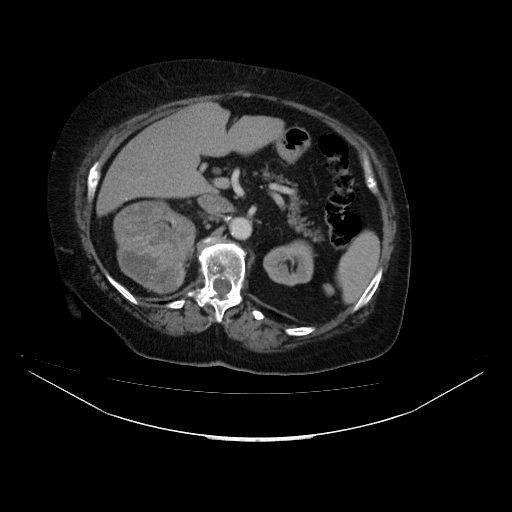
Picture 1: Contrast-enhanced CT, axial slice, soft-tissue window (W 400, L 50).
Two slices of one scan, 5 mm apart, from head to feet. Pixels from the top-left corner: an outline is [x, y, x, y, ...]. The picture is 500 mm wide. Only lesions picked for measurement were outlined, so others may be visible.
FINDINGS:
1. The picture shows the region outlined for the tumor in the right kidney, 96 mm in long axis; outline [141, 201, 161, 201, 194, 223, 195, 242, 185, 259, 183, 282, 176, 290, 154, 292, 118, 267, 114, 220, 127, 206].
2. The picture shows the edge of the venous tumor thrombus, 24 × 16 mm; outline [204, 194, 208, 194, 215, 197, 220, 202, 219, 210, 215, 213, 211, 213, 204, 210, 199, 203, 198, 199, 199, 196].
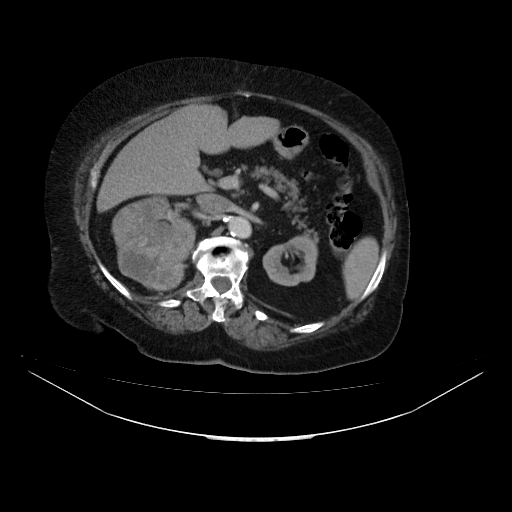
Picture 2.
FINDINGS:
1. Region outlined for the tumor in the right kidney: 95 × 80 mm; outline [152, 195, 166, 198, 169, 202, 171, 216, 189, 221, 195, 232, 191, 250, 183, 263, 184, 278, 179, 285, 162, 291, 151, 289, 120, 272, 117, 264, 118, 248, 112, 234, 113, 221, 121, 208].
2. Edge of the venous tumor thrombus: 29 × 18 mm; outline [200, 194, 213, 194, 221, 201, 223, 209, 220, 212, 208, 212, 198, 203, 196, 196].
IMPRESSION: The tumor in the right kidney proved to be clear cell RCC.